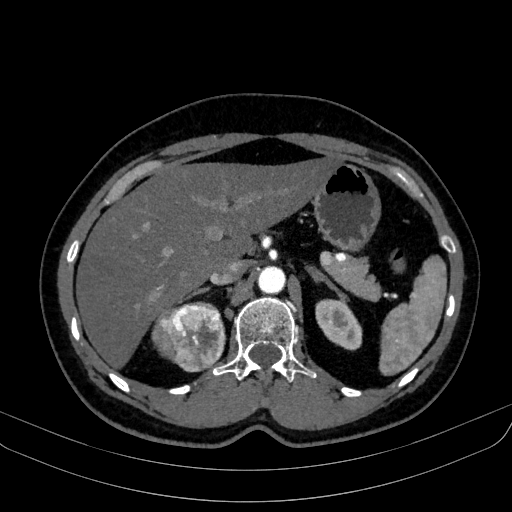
Axial slice of an arterial-phase CT, soft-tissue window (W 400, L 90).
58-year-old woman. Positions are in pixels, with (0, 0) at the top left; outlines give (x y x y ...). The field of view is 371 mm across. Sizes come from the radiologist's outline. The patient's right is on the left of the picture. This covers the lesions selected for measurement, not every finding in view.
Selected for measurement: Mass in the right kidney: 5.1 × 4.5 cm, mean 120 HU; outline (206 304 215 308 221 317 225 335 224 346 212 364 202 370 188 371 179 367 167 352 164 342 166 324 180 307).
Tissue diagnosis of the mass in the right kidney: renal cell carcinoma of the clear cell type.